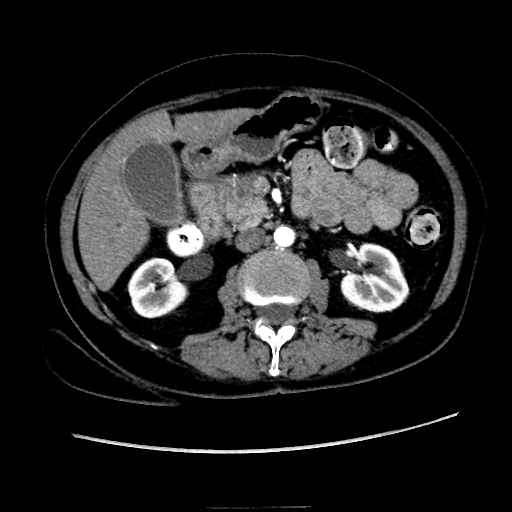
Axial slice of an arterial-phase CT, soft-tissue window.
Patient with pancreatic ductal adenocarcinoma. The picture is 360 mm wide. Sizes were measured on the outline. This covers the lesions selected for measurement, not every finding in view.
Pancreatic head mass: 29 × 25 mm.